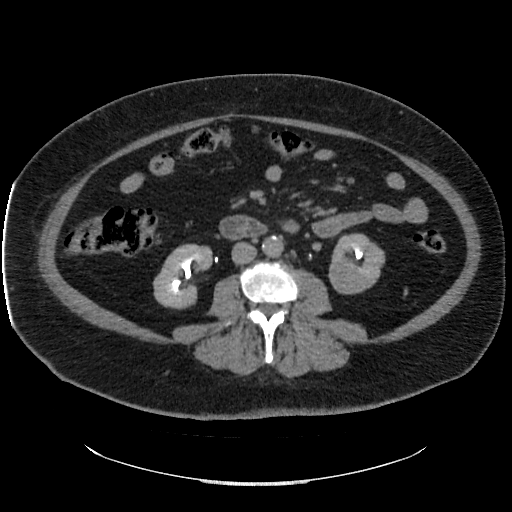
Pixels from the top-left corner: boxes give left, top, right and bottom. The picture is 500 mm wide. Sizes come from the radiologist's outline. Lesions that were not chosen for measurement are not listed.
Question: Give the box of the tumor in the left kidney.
Answer: <box>330 257 366 293</box>, 41 × 30 mm, averaging 45 HU.
Pathology of the tumor in the left kidney: clear cell RCC.
Contrast-enhanced CT (delayed phase), axial slice, soft-tissue window (W 400, L 40), mean of 3 thin slices.